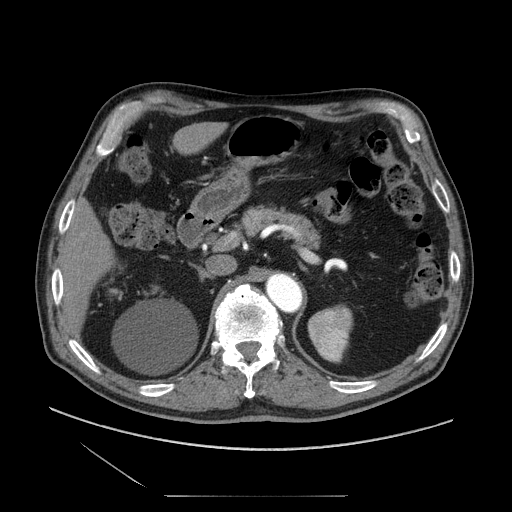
Picture 1: Axial slice of a contrast-enhanced CT (arterial phase), soft-tissue window (W 400, L 50).
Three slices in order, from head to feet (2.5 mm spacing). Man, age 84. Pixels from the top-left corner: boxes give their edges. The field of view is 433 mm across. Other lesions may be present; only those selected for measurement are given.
FINDINGS: The edge of the tumor in the right kidney is seen (1.4 × 0.8 cm); box (left=104, top=288, right=119, bottom=296).
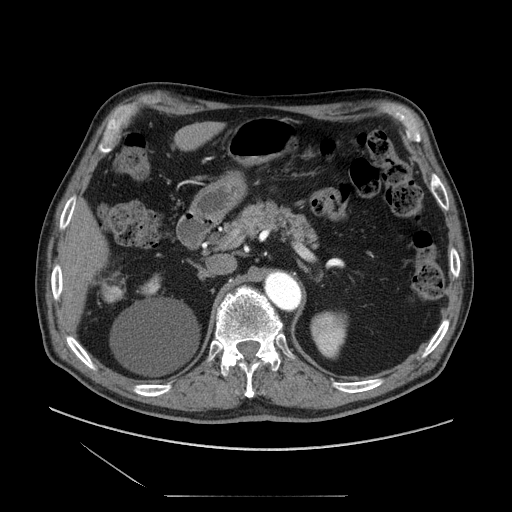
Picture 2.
FINDINGS: The outer part of the tumor in the right kidney is seen (2.9 × 2.3 cm); box (left=100, top=270, right=125, bottom=303).
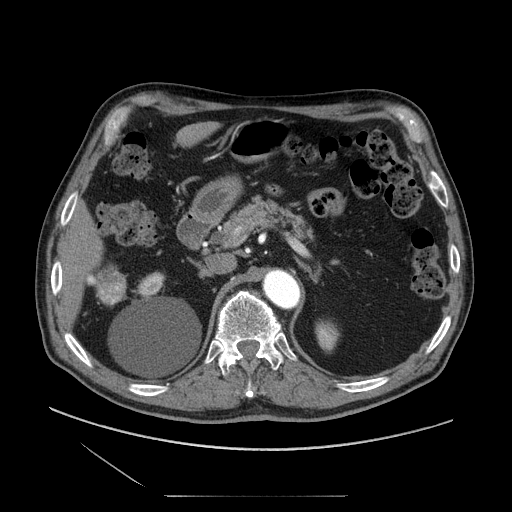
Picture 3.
FINDINGS: A tumor in the right kidney is seen (3.8 × 3.2 cm, averaging 65 HU); box (left=85, top=262, right=126, bottom=305).
IMPRESSION: Tissue diagnosis of the tumor in the right kidney: renal cell carcinoma of the clear cell type.